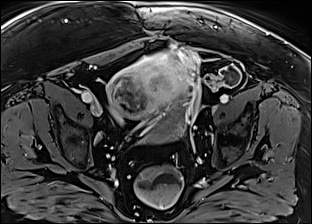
Axial slice of a post-contrast fat-suppressed T1-weighted MRI.
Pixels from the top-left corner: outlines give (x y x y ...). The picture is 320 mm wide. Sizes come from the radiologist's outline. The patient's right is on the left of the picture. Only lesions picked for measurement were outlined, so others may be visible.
Tumor-bearing uterus: 112 mm in long axis; outline (171 44 180 44 193 50 200 59 201 89 199 106 193 123 186 125 178 140 159 144 137 144 137 141 151 131 163 119 164 114 161 112 139 119 129 119 123 116 108 103 106 86 108 81 143 55 153 53).
Tissue diagnosis of the tumor in the uterus: endometrioid adenocarcinoma of the endometrium.